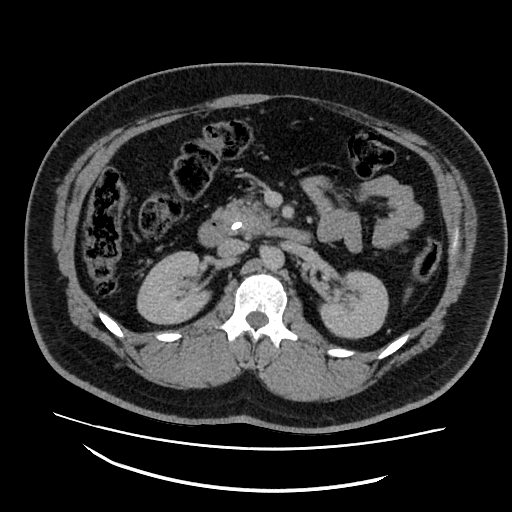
Picture 1: Axial slice of a CT, soft-tissue window (W 350, L 50).
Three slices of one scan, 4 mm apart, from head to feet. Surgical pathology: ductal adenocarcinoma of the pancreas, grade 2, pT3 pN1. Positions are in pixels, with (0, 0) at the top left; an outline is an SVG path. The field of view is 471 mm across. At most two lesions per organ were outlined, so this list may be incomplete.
[{"finding": "mass in the head of the pancreas", "details": "2.4 cm in long axis, about 30 HU", "outline": "M252 199L260 201L264 207V214L261 217L258 218H249L241 215L239 207L244 201Z"}]
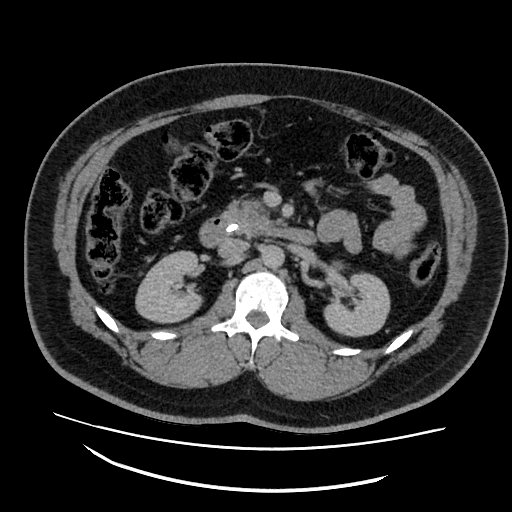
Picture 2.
[{"finding": "mass in the head of the pancreas", "details": "2.8 × 2.1 cm, mean 40 HU", "outline": "M252 199L257 200L264 208V217L256 221H248L242 218L237 210V205L241 201Z"}]
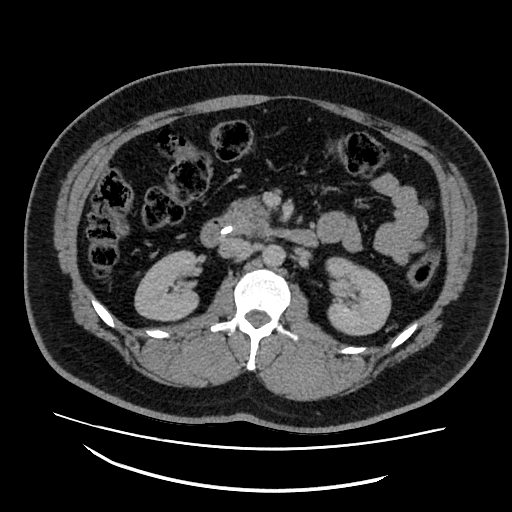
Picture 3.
[{"finding": "mass in the head of the pancreas", "details": "2.7 × 2.1 cm, averaging 40 HU", "outline": "M244 200H256L261 202L265 208V215L259 221L246 220L239 214L237 208L238 205Z"}]